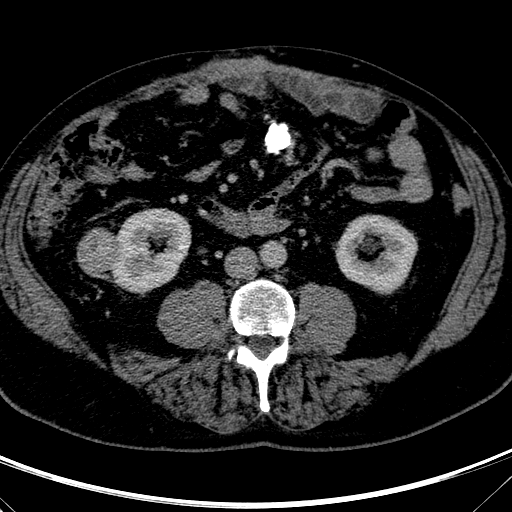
Picture 1: Venous-phase CT, axial slice, soft-tissue window (W 300, L 70), mean of 3 thin slices.
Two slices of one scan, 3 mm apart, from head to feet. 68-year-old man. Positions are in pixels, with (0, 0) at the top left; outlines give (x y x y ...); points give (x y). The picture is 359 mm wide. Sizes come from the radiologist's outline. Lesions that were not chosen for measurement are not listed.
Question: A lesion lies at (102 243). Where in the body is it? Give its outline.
Answer: Tumor in the right kidney, 3.5 × 3.1 cm, mean 70 HU; outline (97 227 110 230 118 240 121 255 117 263 108 270 95 274 88 274 81 269 76 253 78 242 86 232).
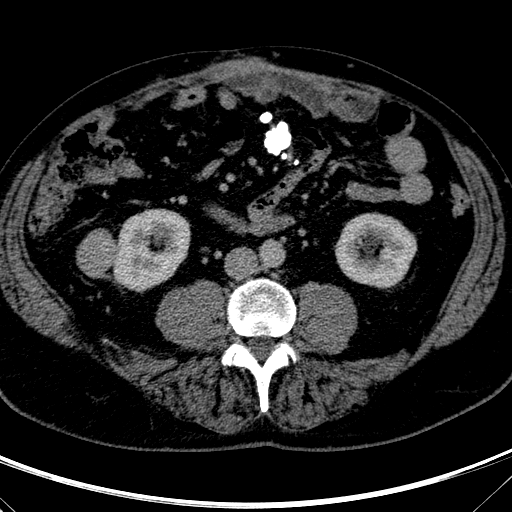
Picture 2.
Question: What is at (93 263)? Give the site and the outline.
Answer: Tumor in the right kidney, 3.6 cm in long axis, averaging 70 HU; outline (97 228 102 228 108 230 113 236 116 245 116 257 109 270 99 276 92 277 84 274 79 269 76 259 76 252 82 238 88 232).
The tumor in the right kidney proved to be clear cell renal cell carcinoma.